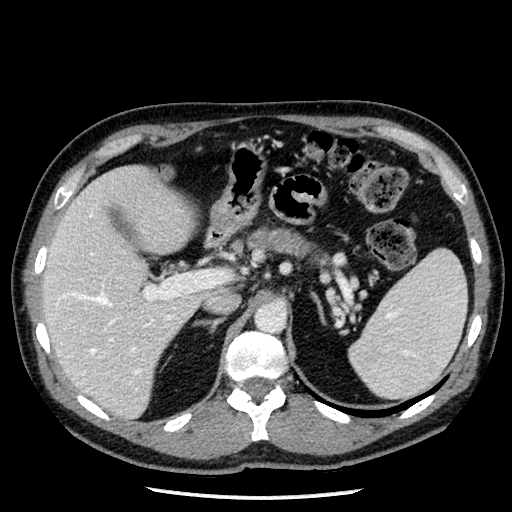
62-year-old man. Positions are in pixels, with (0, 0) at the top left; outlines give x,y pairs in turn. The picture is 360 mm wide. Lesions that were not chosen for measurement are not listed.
Region outlined as the pancreatic duct: outline (259,229,281,229,307,240,311,246,306,254,298,256,269,248,249,247,246,238).
Axial slice of a venous-phase CT, soft-tissue window.